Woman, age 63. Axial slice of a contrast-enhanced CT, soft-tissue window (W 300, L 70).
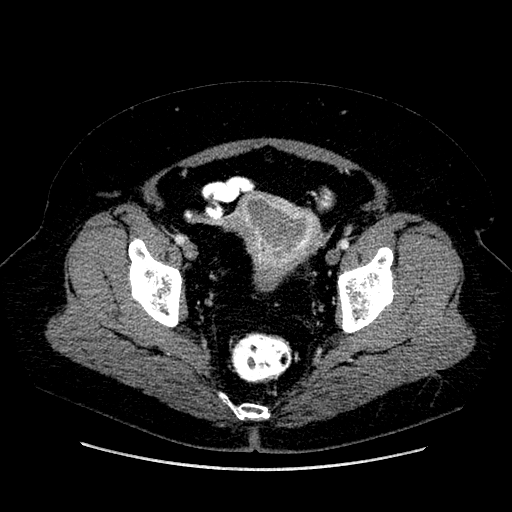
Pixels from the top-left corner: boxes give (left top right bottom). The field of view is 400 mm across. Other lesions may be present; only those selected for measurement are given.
Region outlined for the mass in the uterus (part 1 of 2): box (255 266 279 291). Region outlined for the mass in the uterus (part 2 of 2): box (245 196 310 261).
The mass in the uterus proved to be endometrioid endometrial carcinoma.